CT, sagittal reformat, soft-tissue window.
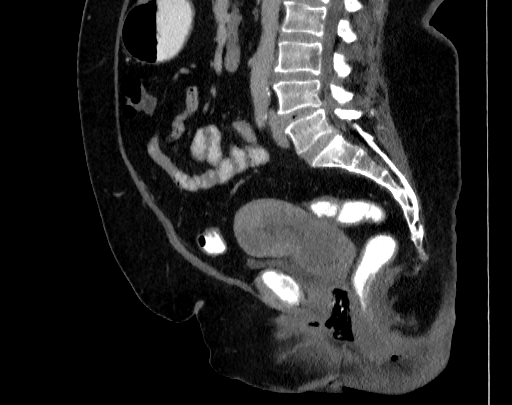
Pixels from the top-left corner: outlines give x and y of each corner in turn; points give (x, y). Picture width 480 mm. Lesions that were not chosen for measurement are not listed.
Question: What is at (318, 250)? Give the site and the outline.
Answer: Uterus with the tumor inside it, 120 × 59 mm; <outline>258 198 273 198 291 203 344 231 354 244 351 266 345 276 319 276 304 270 296 261 290 258 253 257 237 242 233 228 234 216 239 207</outline>.
Pathology of the tumor in the uterus: endometrioid endometrial carcinoma.